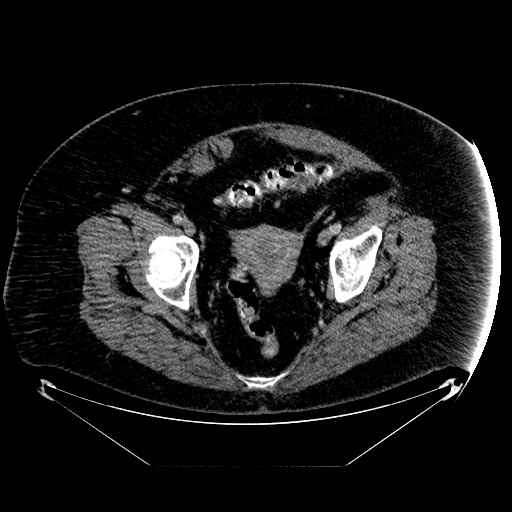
Picture 1: Axial slice of a contrast-enhanced CT, soft-tissue window (W 300, L 70).
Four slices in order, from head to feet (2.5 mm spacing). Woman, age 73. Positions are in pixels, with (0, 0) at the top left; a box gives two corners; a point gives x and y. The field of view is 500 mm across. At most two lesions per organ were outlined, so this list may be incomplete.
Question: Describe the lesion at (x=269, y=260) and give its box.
Answer: Endometrial mass, 4.2 × 3.8 cm; box x1=251 y1=235 x2=290 y2=277.
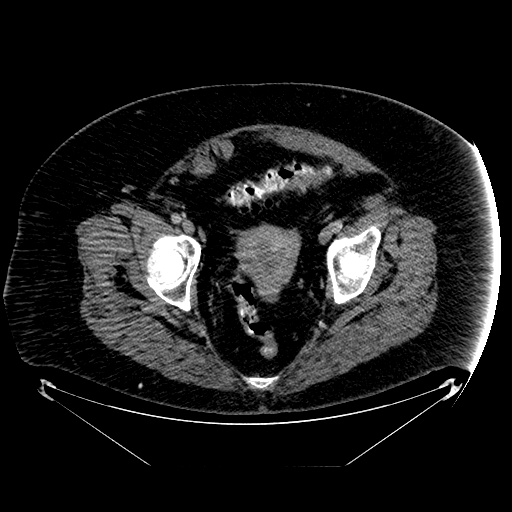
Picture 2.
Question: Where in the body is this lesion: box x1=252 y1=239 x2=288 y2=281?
Answer: Endometrial mass, 4.3 × 3.5 cm.
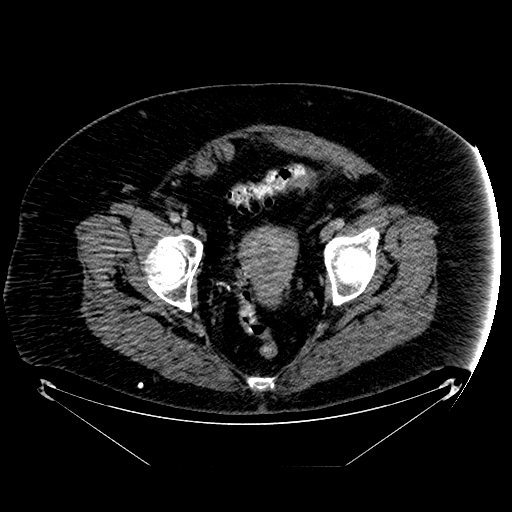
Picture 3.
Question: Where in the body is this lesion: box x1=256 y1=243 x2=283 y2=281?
Answer: Endometrial mass, 3.8 × 2.6 cm.
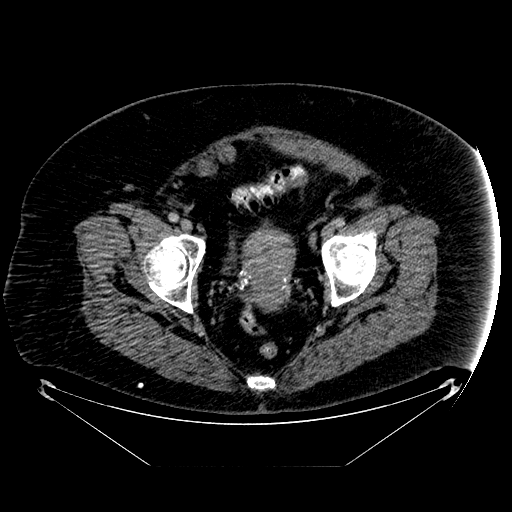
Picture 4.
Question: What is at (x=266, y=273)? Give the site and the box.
Answer: Edge of the endometrial mass, 1.9 × 1.4 cm; box x1=261 y1=263 x2=275 y2=281.
The endometrial mass proved to be endometrioid adenocarcinoma of the endometrium.